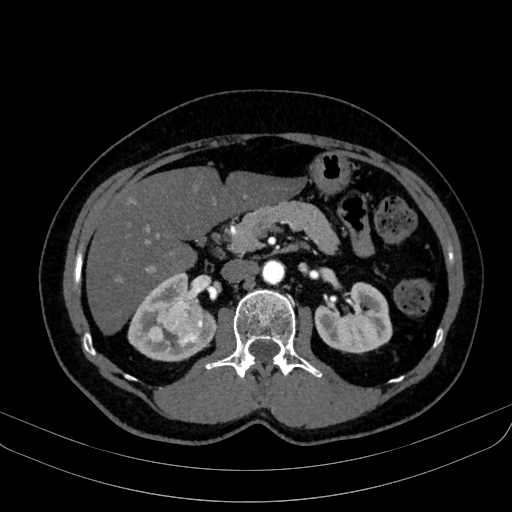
Axial slice of an arterial-phase CT, soft-tissue window.
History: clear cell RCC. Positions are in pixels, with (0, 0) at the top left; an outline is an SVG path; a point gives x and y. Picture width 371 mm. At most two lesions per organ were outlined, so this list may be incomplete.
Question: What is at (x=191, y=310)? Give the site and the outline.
Answer: Right renal mass, 3.2 cm in long axis; outline M184 298H196L203 314V325L200 331L191 335L182 336L167 331L162 320L165 310L174 303Z.